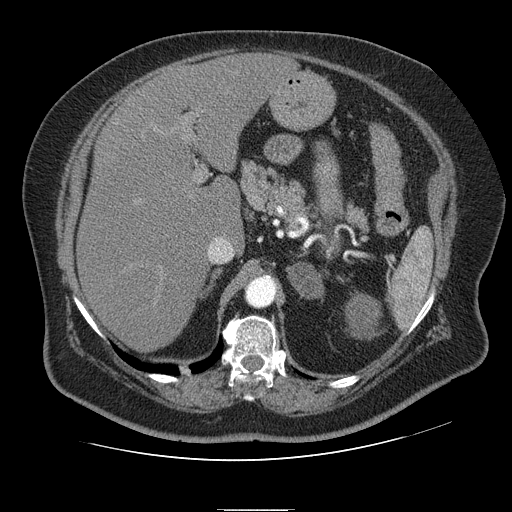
Picture 1: Contrast-enhanced CT, axial slice, soft-tissue window (W 400, L 40).
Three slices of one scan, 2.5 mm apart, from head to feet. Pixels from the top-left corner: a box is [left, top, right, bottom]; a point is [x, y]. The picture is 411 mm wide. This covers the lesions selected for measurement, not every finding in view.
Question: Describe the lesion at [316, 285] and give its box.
Answer: Left adrenal mass, 37 mm in long axis, averaging 20 HU; box [287, 262, 324, 299].
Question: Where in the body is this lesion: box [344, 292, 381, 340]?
Answer: Mass in the left kidney, 40 × 31 mm, mean 15 HU.
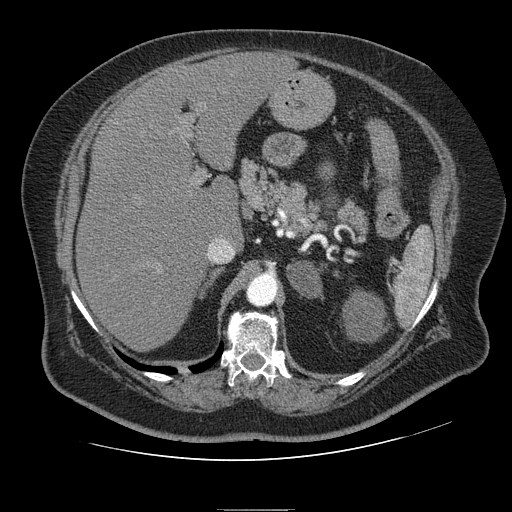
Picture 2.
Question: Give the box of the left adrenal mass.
Answer: Box [286, 261, 322, 297], 37 × 26 mm, mean 20 HU.
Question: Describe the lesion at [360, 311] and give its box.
Answer: Mass in the left kidney, 42 × 37 mm, about 20 HU; box [342, 291, 385, 342].
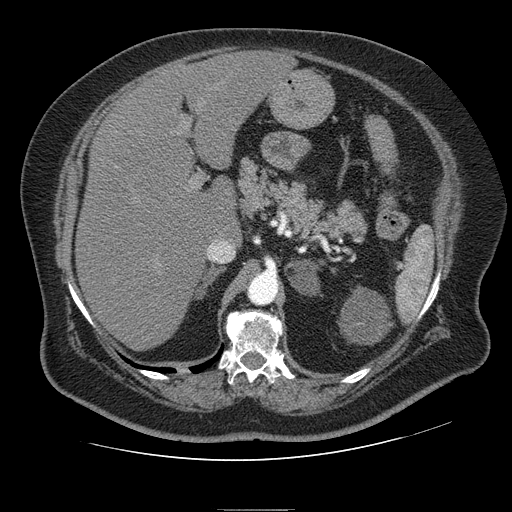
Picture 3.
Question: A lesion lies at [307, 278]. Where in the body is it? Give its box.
Answer: Left adrenal mass, 36 mm in long axis, averaging 10 HU; box [284, 259, 320, 296].
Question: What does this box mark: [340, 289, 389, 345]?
Answer: Mass in the left kidney, 46 × 40 mm, about 20 HU.